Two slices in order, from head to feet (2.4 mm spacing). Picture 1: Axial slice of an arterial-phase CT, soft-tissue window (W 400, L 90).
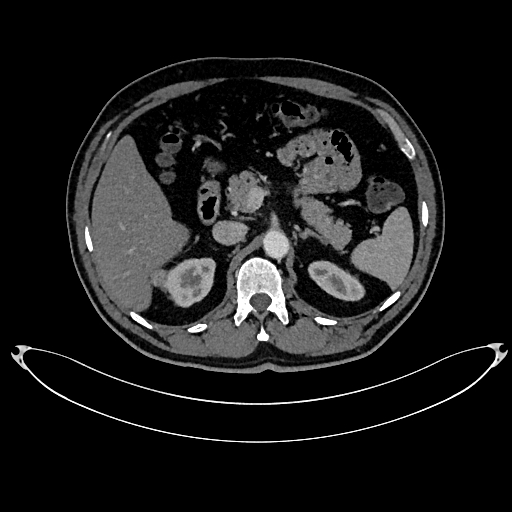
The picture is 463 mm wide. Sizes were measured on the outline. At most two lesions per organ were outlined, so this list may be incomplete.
The picture shows the edge of the tumor in the right kidney, 17 × 16 mm.
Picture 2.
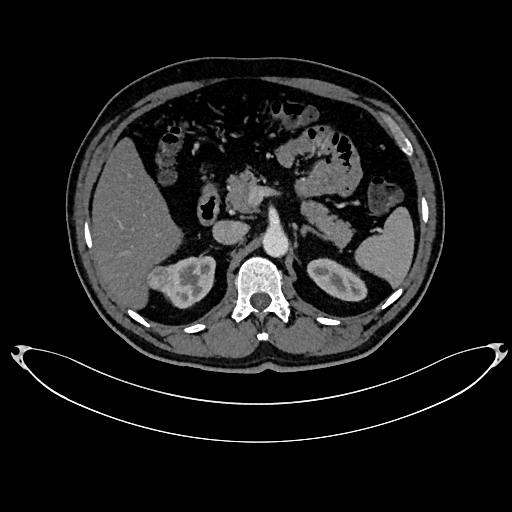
Tumor in the right kidney: 21 × 18 mm, mean 100 HU.
Pathology of the tumor in the right kidney: clear cell renal cell carcinoma.